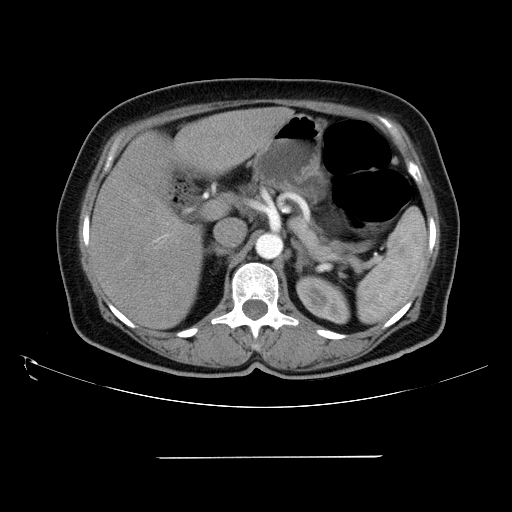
Picture 1: Contrast-enhanced CT, axial slice, soft-tissue window (W 350, L 50).
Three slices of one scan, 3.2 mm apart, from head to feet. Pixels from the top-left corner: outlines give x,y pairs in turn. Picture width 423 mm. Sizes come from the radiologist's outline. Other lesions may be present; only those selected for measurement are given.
FINDINGS: The picture shows the outer part of the mesenteric lymph node, 0.9 cm in short axis; outline (242,184,246,184,254,189,255,194,254,196,248,197,238,193,237,188).
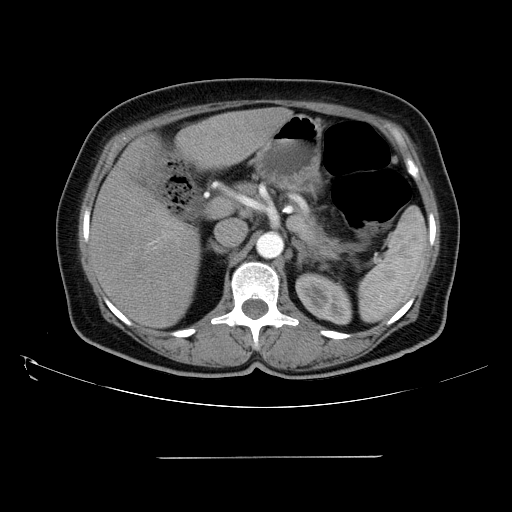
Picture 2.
FINDINGS: Mesenteric lymph node: 1.2 cm in short axis, mean 50 HU; outline (245,181,252,182,256,185,260,197,257,199,235,190,233,185,235,183).
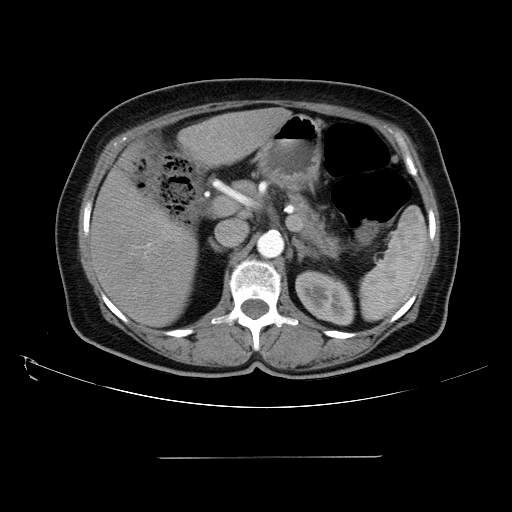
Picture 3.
FINDINGS: Mesenteric lymph node: 2.9 × 1.2 cm, about 65 HU; outline (241,180,251,181,261,197,261,201,258,202,232,187,232,182).